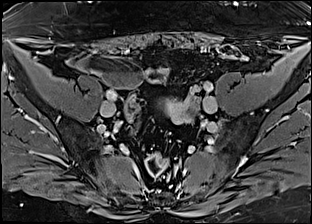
Axial slice of a post-contrast fat-suppressed T1-weighted MRI.
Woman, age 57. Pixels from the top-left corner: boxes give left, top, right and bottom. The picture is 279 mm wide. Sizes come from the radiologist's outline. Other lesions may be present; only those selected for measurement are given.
Outer part of the uterus: 19 × 14 mm; <box>158 97 174 116</box>.